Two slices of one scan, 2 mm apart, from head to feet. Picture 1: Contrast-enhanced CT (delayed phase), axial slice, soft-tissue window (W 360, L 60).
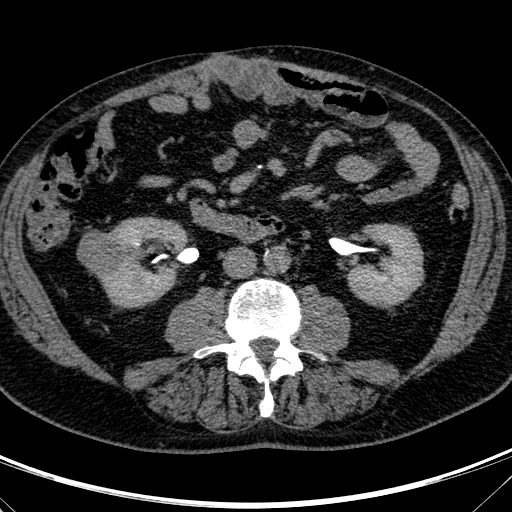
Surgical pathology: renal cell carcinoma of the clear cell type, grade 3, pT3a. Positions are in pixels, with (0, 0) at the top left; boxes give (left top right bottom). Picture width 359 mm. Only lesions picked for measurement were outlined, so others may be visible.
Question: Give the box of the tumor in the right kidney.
Answer: Box (78 230 127 275), 36 × 29 mm.
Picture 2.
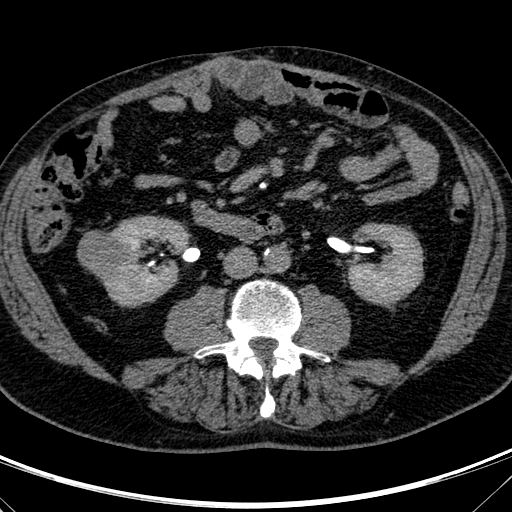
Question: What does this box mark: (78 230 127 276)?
Answer: Tumor in the right kidney, 36 × 30 mm.